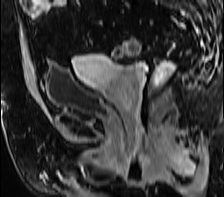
TECHNIQUE: Sagittal reformat of a fat-suppressed T1-weighted MRI.
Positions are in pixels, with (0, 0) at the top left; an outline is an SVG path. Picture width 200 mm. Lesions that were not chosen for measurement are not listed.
FINDINGS: The picture shows the tumor-bearing uterus, 45 mm in long axis; outline M90 54L107 56L111 62L119 65L117 72L119 74L118 79L102 86L86 84L76 75L72 59L74 56Z.
IMPRESSION: Pathology of the tumor in the uterus: endometrioid endometrial carcinoma.